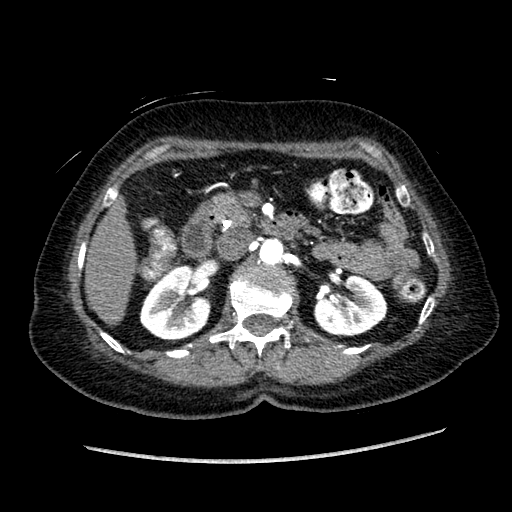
Contrast-enhanced CT, axial slice, soft-tissue window (W 350, L 50).
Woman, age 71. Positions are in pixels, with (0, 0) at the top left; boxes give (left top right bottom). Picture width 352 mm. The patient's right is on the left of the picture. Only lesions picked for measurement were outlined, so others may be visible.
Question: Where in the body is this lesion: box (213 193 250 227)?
Answer: Pancreatic head mass, 3.1 × 1.8 cm, about 80 HU.
Tissue diagnosis of the pancreatic head mass: ductal adenocarcinoma of the pancreas.